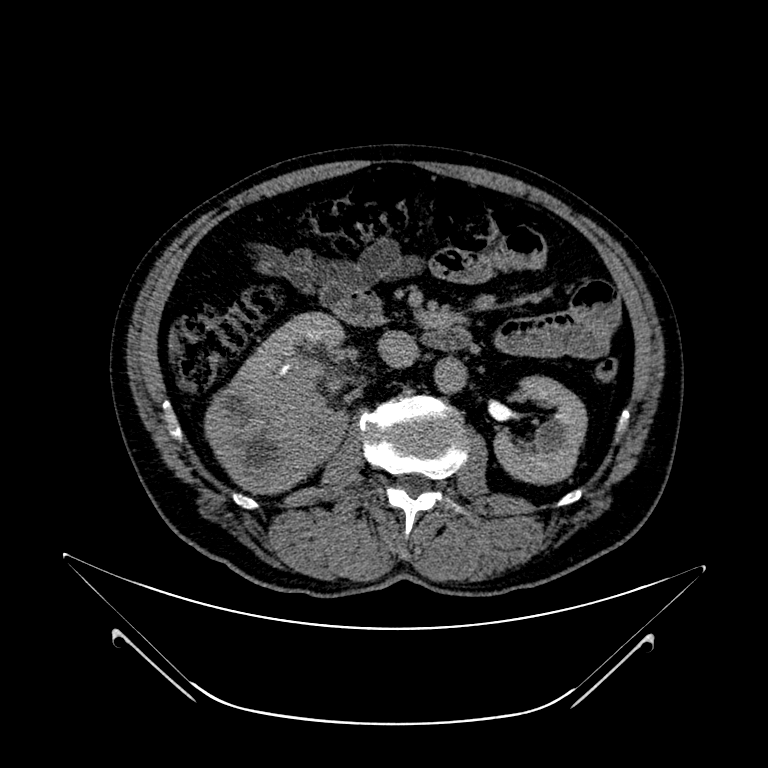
Axial slice of a contrast-enhanced CT (delayed phase), soft-tissue window (W 300, L 70), mean of 3 thin slices.
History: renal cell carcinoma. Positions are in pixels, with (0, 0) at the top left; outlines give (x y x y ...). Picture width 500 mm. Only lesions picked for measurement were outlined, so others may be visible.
Outlined region in the right kidney: 9.5 cm in long axis, about 55 HU; outline (280 357 310 360 320 365 321 391 326 403 343 409 348 417 343 440 327 461 286 490 259 494 242 488 220 465 211 448 205 429 208 406 233 378 269 359). The picture shows a left renal lesion, 2.6 × 2.1 cm, about 35 HU; outline (549 420 560 421 568 430 568 440 565 448 561 454 555 457 542 456 536 445 536 435 539 428 545 422).